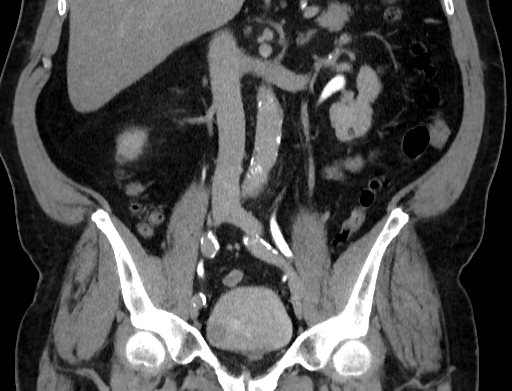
Contrast-enhanced CT (delayed phase), coronal reformat, soft-tissue window (W 350, L 50).
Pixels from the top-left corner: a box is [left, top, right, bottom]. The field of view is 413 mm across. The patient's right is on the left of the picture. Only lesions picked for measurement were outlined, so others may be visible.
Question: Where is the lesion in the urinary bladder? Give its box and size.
Answer: Box [207, 324, 229, 342], 19 × 16 mm, mean 55 HU.